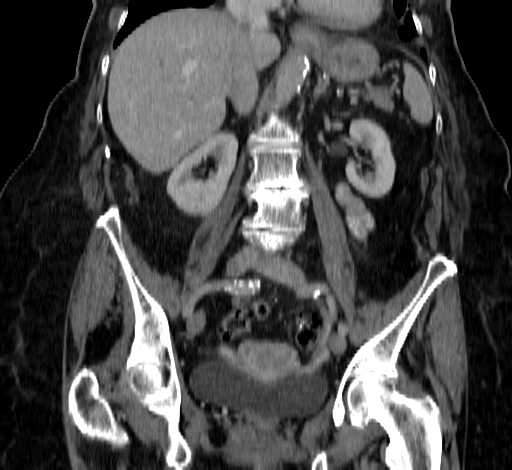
TECHNIQUE: Coronal reformat of a contrast-enhanced CT, soft-tissue window (W 400, L 90).
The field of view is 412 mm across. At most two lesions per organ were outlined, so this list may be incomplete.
FINDINGS: The picture shows the uterus (wall and tumor together), 5.9 × 3.4 cm.
IMPRESSION: Tissue diagnosis of the tumor in the uterus: endometrioid adenocarcinoma of the endometrium.